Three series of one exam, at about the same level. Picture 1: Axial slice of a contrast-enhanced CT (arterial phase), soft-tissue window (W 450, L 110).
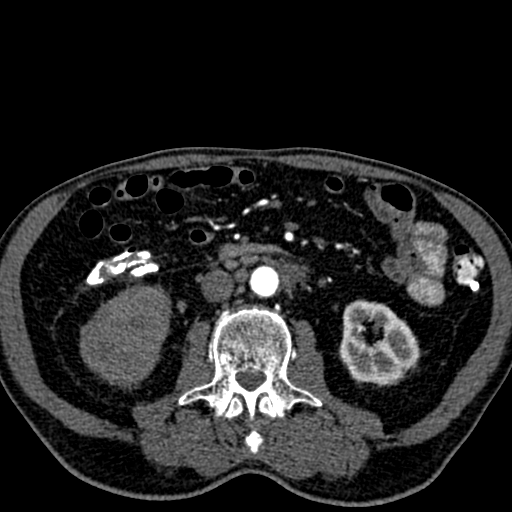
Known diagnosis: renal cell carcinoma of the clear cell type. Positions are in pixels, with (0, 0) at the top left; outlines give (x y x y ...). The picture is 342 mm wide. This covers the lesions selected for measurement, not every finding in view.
Outlined region in the right kidney: 72 × 54 mm, about 60 HU; outline (140 286 159 288 168 299 169 319 152 371 143 379 130 385 118 385 100 378 85 365 79 350 80 336 86 324 106 302 123 292).
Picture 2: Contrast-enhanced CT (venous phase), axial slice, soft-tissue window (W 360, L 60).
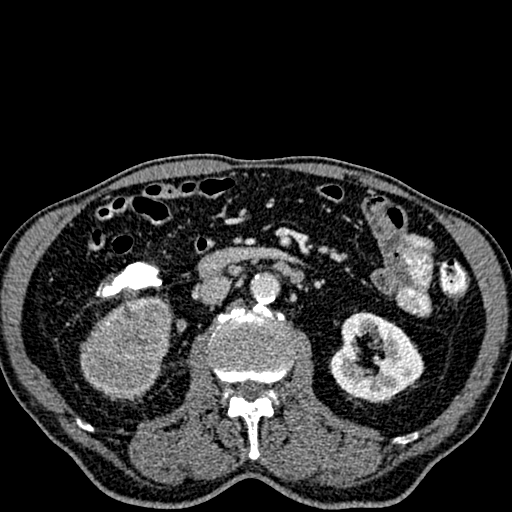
Outlined region in the right kidney: 75 × 54 mm, mean 85 HU; outline (132 299 160 299 170 308 170 330 164 355 152 384 138 395 119 397 106 394 88 383 80 367 80 352 93 327 111 310).
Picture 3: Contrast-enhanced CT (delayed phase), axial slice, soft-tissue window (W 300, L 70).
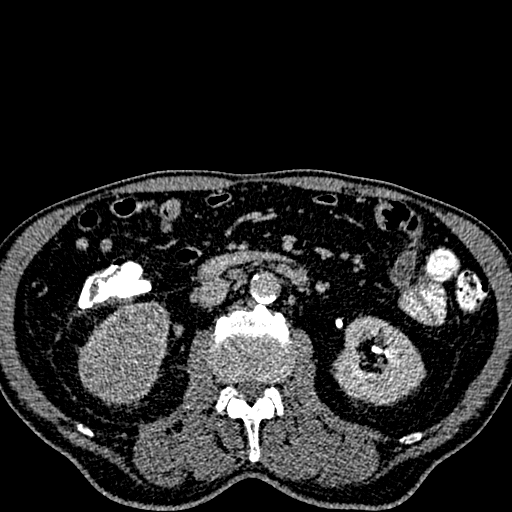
Outlined region in the right kidney: 75 mm in long axis, mean 80 HU; outline (134 302 156 304 167 312 169 328 164 355 153 385 144 396 127 404 112 404 96 398 82 386 80 379 79 353 97 325 119 308).
The outlined region in the right kidney measures 60 HU on picture 1 (arterial phase), 85 HU on picture 2 (venous phase) and 80 HU on picture 3 (delayed phase).